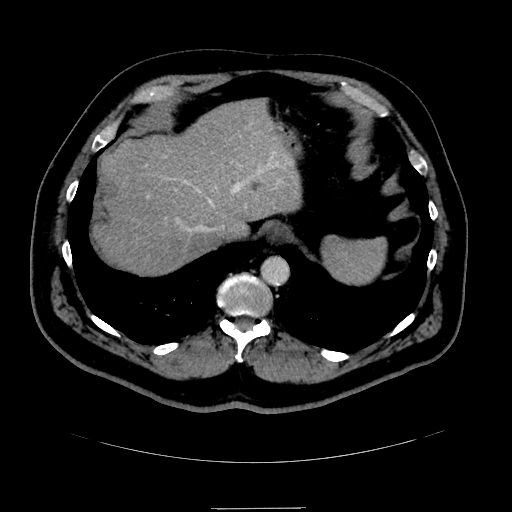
TECHNIQUE: Axial slice of a contrast-enhanced CT, soft-tissue window.
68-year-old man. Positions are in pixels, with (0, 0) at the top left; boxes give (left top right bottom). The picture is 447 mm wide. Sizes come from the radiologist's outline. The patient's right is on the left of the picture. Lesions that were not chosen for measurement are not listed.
FINDINGS: Lesion in the liver: 1.0 × 0.8 cm; box (251 181 260 190).